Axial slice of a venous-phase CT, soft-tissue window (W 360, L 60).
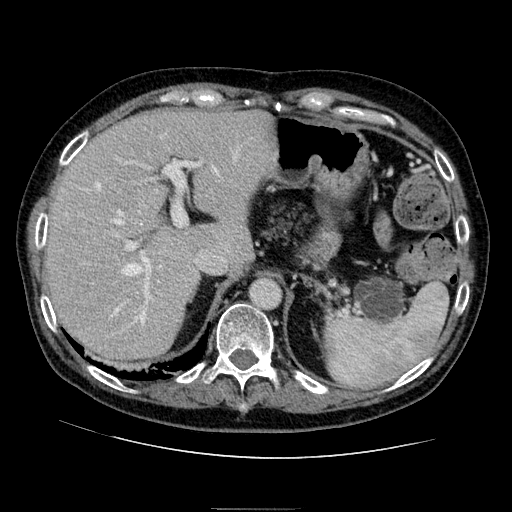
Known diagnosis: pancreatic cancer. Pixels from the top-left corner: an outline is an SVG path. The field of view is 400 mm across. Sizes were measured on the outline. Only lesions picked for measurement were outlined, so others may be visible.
Selected for measurement:
- Pancreatic mass: 4.2 × 3.6 cm; outline M374 277H387L398 284L402 293L403 304L402 310L391 323L380 325L364 314L359 301L353 294L354 287L358 282Z